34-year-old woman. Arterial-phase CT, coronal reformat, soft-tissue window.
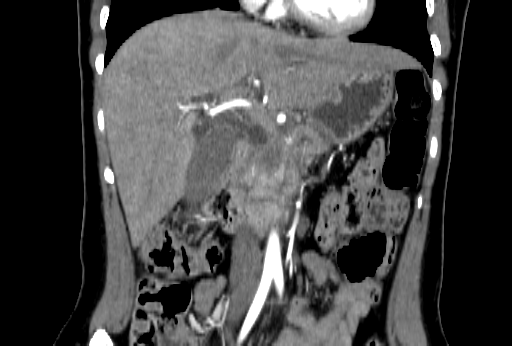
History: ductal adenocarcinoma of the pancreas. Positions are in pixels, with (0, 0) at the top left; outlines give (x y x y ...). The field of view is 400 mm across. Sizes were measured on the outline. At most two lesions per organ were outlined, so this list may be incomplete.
- Tumor in the head of the pancreas: 36 × 23 mm; outline (273 141 287 141 282 148 287 155 277 171 277 175 270 178 262 178 255 175 260 167 256 165 253 158 258 148)